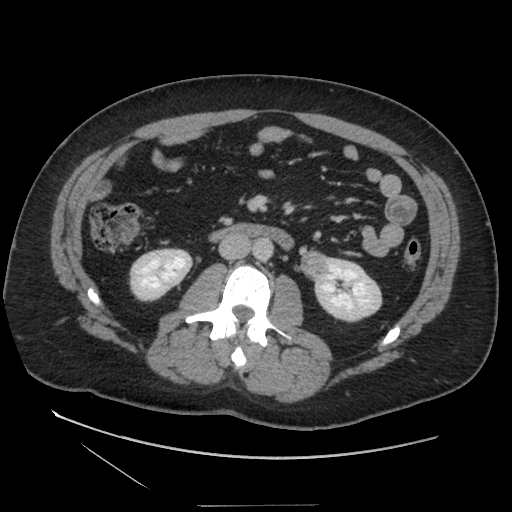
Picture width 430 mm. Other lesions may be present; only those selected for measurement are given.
- Left renal mass: 2.5 cm in long axis
Pathology of the left renal mass: clear cell renal cell carcinoma.
Contrast-enhanced CT, axial slice, soft-tissue window.